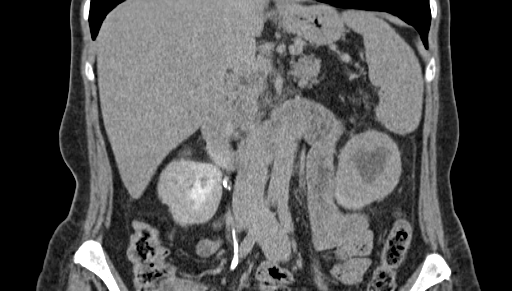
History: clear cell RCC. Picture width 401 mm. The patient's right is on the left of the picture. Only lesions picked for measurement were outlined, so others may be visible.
- Mass in the left kidney: 61 × 51 mm
Coronal reformat of a delayed-phase CT, soft-tissue window.